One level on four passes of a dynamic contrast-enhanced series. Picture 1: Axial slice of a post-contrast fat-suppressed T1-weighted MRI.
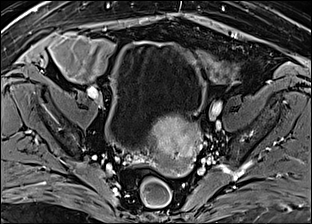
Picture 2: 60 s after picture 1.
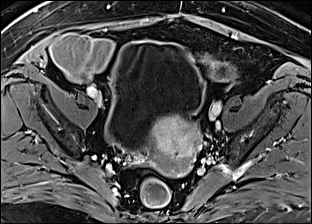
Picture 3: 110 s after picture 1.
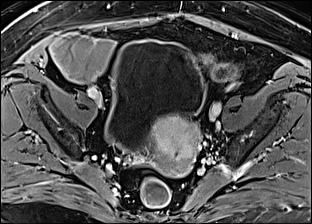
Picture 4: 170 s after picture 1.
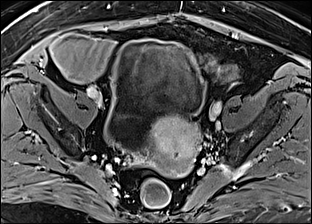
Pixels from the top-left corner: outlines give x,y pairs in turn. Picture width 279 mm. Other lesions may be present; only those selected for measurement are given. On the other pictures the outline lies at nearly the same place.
The uterus (wall and tumor together) is seen (45 × 37 mm); outline (167,116,177,116,192,124,196,134,196,145,190,158,180,160,162,153,157,149,151,131,157,119).